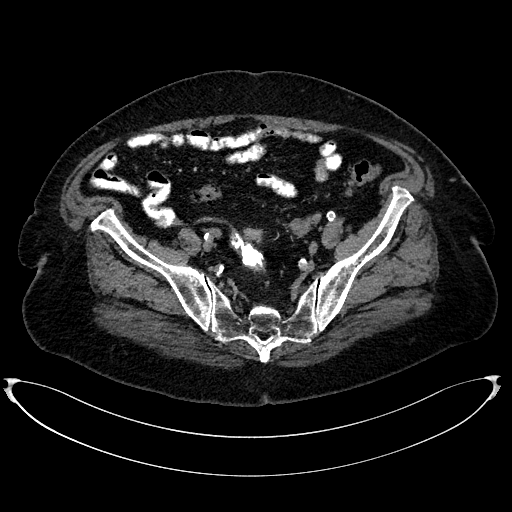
Picture 1: Axial slice of a venous-phase CT, soft-tissue window (W 360, L 60).
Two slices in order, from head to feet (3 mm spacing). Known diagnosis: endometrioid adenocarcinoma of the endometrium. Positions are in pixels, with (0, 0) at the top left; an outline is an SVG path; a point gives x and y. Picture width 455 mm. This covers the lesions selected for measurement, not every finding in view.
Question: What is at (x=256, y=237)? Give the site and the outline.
Answer: Edge of the uterus, 1.8 × 1.0 cm; outline M246 228L261 231V237L259 239H250L246 237L243 230Z.
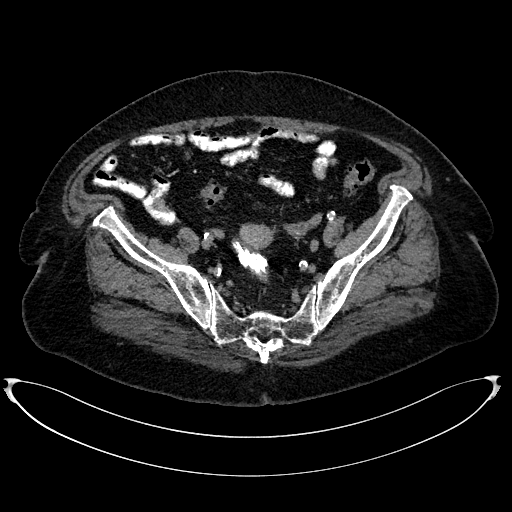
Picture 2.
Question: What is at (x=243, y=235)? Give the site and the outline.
Answer: Uterus, 3.1 × 2.2 cm, mean 70 HU; outline M254 224L267 227L271 230V240L263 248H253L239 238L240 226Z.